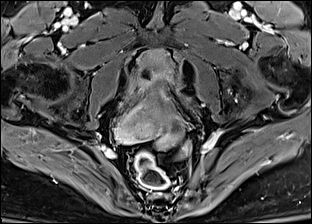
Post-contrast fat-suppressed T1-weighted MRI, oblique axial slice.
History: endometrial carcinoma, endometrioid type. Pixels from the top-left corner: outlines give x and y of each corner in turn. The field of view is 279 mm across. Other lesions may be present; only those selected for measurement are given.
The picture shows the edge of the uterus, 2.3 cm in long axis; <outline>140 119 150 119 155 124 154 133 149 137 143 139 133 136 132 127 133 123</outline>.